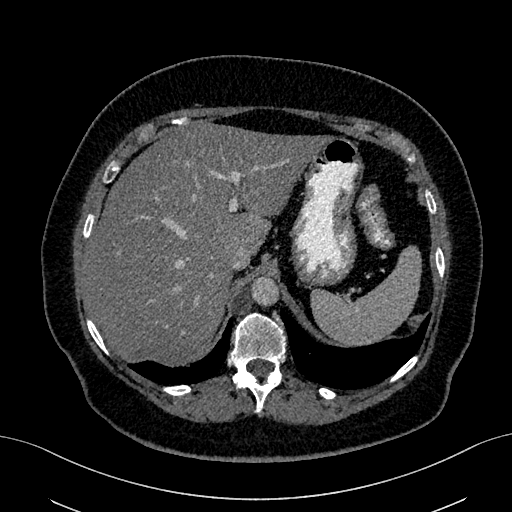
Picture 1: Axial slice of a contrast-enhanced CT (venous phase), soft-tissue window (W 400, L 90).
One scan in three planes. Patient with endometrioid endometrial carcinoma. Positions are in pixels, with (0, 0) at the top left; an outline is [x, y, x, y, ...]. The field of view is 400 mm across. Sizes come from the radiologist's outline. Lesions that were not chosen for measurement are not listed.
- Lymph node: 24 × 16 mm; outline [245, 287, 247, 287, 249, 289, 251, 309, 246, 313, 235, 314, 232, 311, 232, 301, 236, 294]
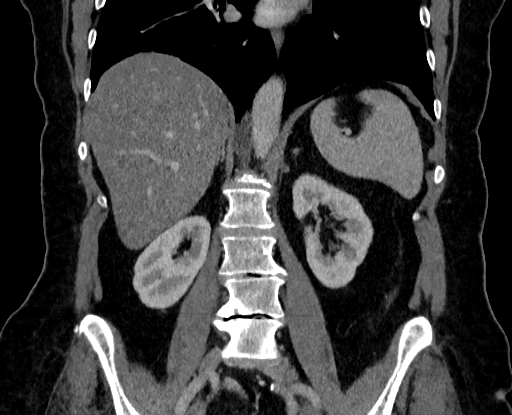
Picture 2: Contrast-enhanced CT (venous phase), coronal reformat, soft-tissue window (W 400, L 90).
- Lymph node: 43 × 16 mm; outline [246, 113, 249, 113, 247, 119, 250, 130, 248, 136, 251, 147, 248, 152, 250, 161, 247, 167, 240, 167, 232, 143, 238, 123]
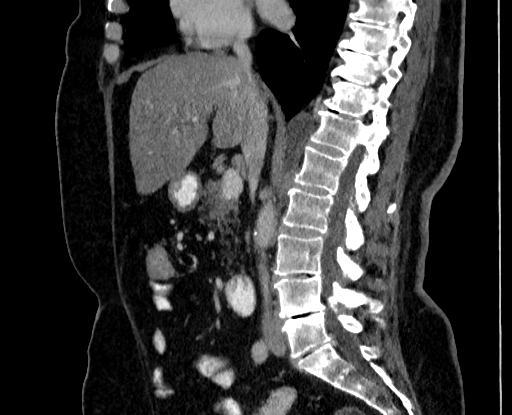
Picture 3: Contrast-enhanced CT (venous phase), sagittal reformat, soft-tissue window.
- Lymph node: 20 mm in short axis; outline [308, 113, 313, 120, 313, 129, 309, 140, 303, 147, 297, 167, 294, 169, 284, 169, 290, 133, 288, 123, 295, 115]
Over the whole scan the lymph node measures 24 × 16 mm across and 45 mm from top to bottom, about 6.7 mL.